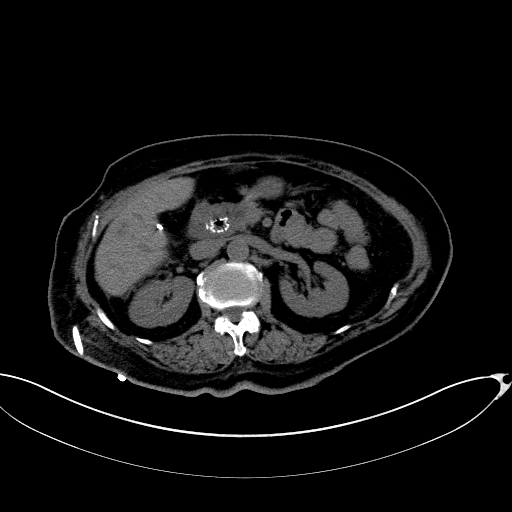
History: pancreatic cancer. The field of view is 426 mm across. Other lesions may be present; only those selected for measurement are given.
Mass in the pancreas: 28 × 14 mm, averaging 25 HU.
CT without IV contrast, axial slice, soft-tissue window (W 300, L 70), mean of 3 thin slices.